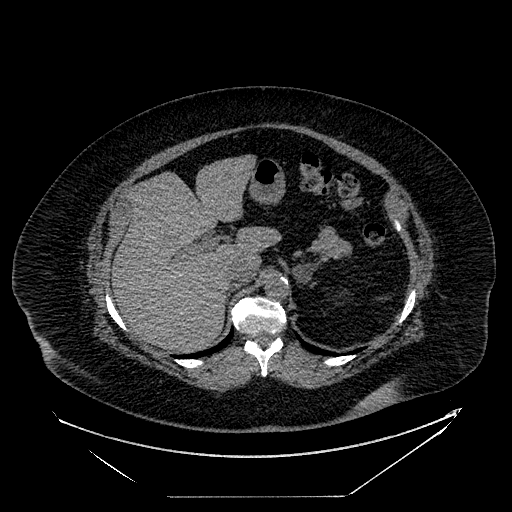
Picture 1: CT, axial slice, soft-tissue window.
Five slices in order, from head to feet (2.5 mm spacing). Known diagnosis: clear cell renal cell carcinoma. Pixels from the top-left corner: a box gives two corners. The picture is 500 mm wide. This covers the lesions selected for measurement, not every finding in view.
Selected for measurement: The picture shows a left adrenal lesion, 2.1 × 1.9 cm; box x1=292 y1=265 x2=311 y2=283.
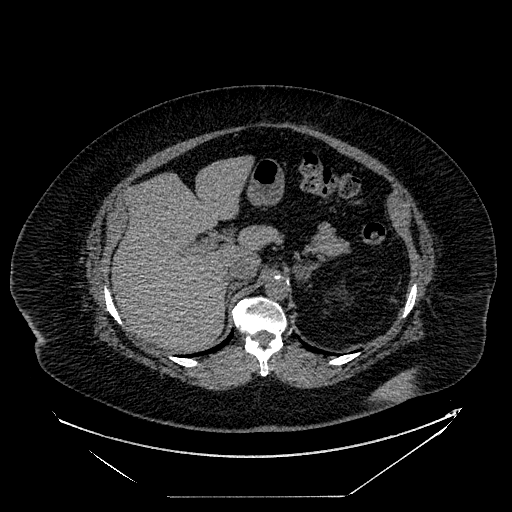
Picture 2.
Left adrenal lesion: 1.9 cm in long axis; box x1=293 y1=265 x2=311 y2=281.
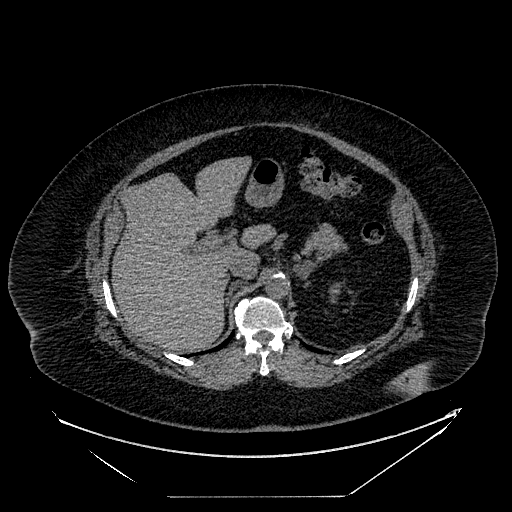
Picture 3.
The picture shows a left adrenal lesion, 1.8 cm in long axis; box x1=293 y1=264 x2=310 y2=279.
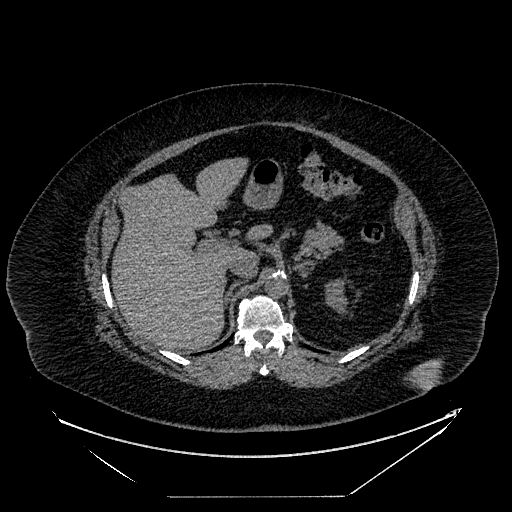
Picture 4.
The edge of the left adrenal lesion is seen (1.3 × 1.0 cm); box x1=295 y1=265 x2=307 y2=275.
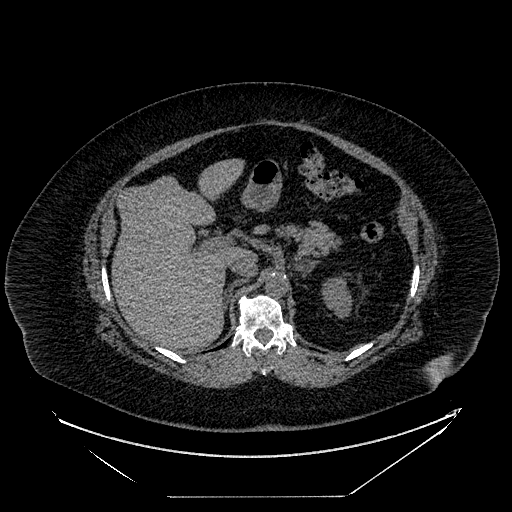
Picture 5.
The outer part of the left adrenal lesion is seen (0.9 cm in long axis); box x1=296 y1=266 x2=304 y2=271.